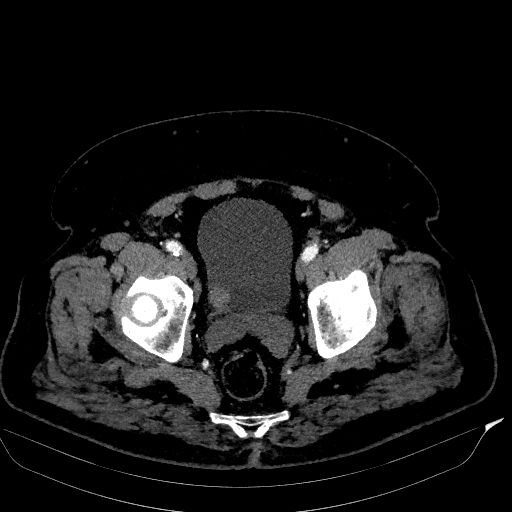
Picture 1: Arterial-phase CT, axial slice, soft-tissue window (W 300, L 70).
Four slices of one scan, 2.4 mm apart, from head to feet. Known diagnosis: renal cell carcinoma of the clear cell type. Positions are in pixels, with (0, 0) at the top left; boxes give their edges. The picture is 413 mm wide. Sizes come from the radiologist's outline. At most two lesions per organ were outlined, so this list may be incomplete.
The picture shows a bladder lesion, 19 mm in long axis, mean 40 HU; box (left=209, top=286, right=229, bottom=308).
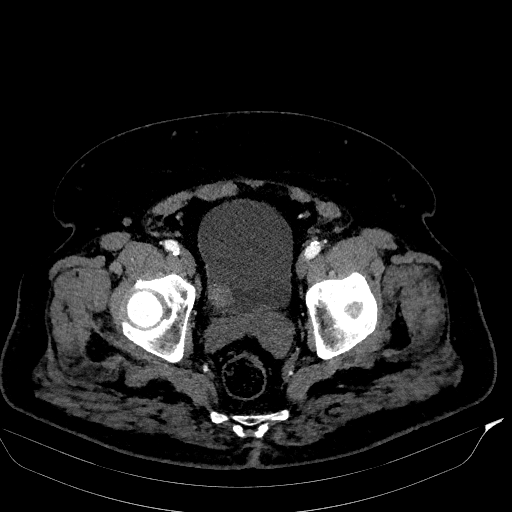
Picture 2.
Bladder lesion: 22 × 19 mm, mean 35 HU; box (left=209, top=283, right=231, bottom=307).
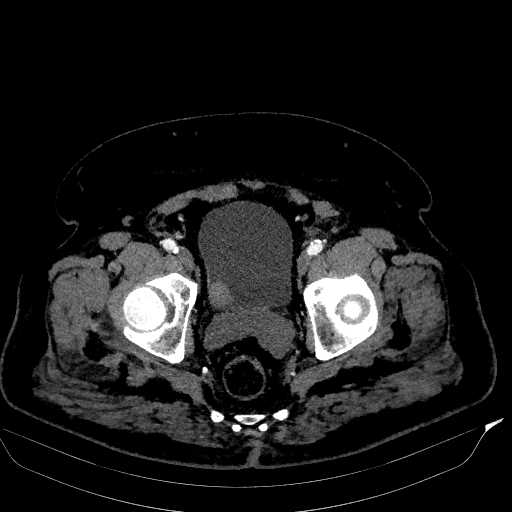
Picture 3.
Bladder lesion: 23 × 19 mm, averaging 45 HU; box (left=209, top=282, right=232, bottom=306).
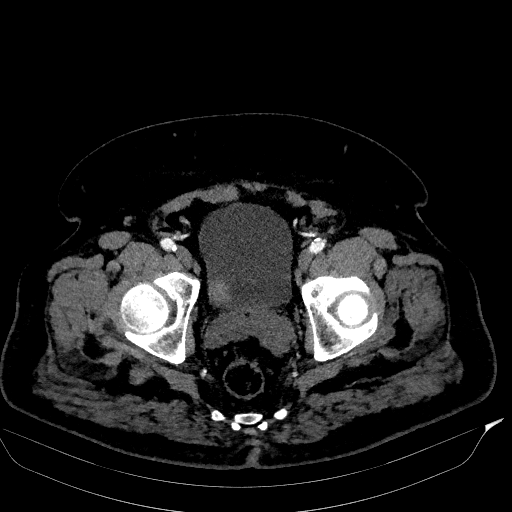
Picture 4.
The picture shows a bladder lesion, 22 × 20 mm, about 40 HU; box (left=208, top=280, right=232, bottom=303).